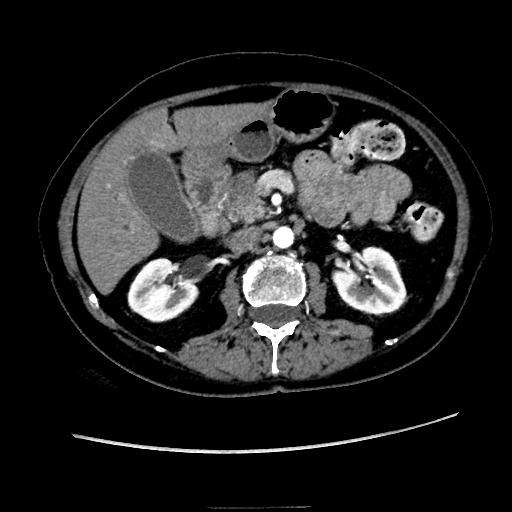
Axial slice of a contrast-enhanced CT (arterial phase), soft-tissue window (W 300, L 70).
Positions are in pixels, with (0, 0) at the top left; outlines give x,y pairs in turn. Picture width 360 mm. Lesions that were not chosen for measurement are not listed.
- Tumor in the head of the pancreas: 36 mm in long axis, averaging 60 HU; outline (255,172,252,195,246,207,231,211,220,210,219,195,222,184,239,174)
Tissue diagnosis of the tumor in the head of the pancreas: ductal adenocarcinoma of the pancreas.